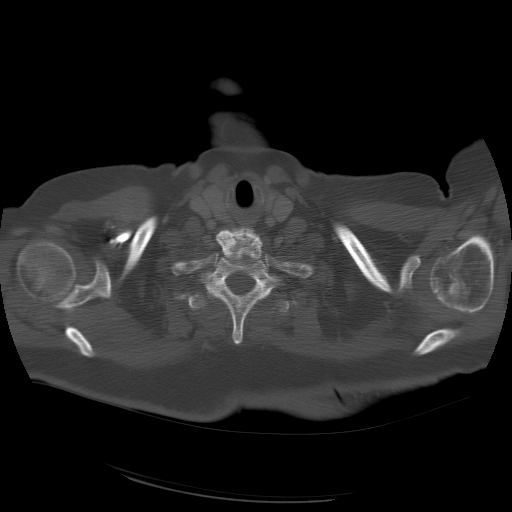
Picture 1: CT, axial slice, bone window (W 1800, L 400), mean of 3 thin slices.
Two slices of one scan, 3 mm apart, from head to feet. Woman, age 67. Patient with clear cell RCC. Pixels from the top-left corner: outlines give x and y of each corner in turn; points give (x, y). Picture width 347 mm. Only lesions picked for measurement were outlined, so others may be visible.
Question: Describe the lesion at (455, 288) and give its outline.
Answer: Outer part of the lesion in the left humerus, 14 × 11 mm; <outline>455 277 459 277 464 280 466 288 463 294 457 296 452 296 450 294 452 279</outline>.
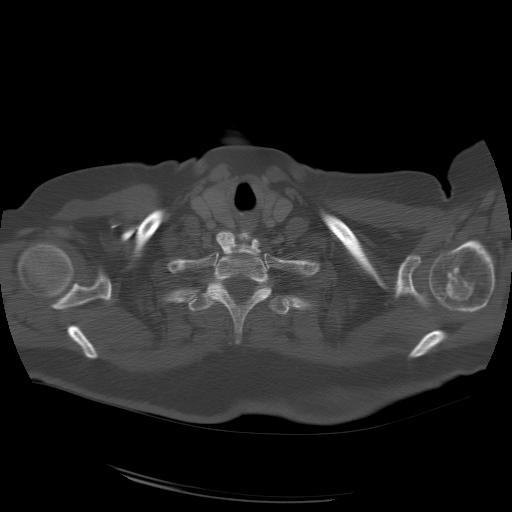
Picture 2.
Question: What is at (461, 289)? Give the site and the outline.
Answer: Lesion in the left humerus, 22 × 17 mm; <outline>456 269 460 269 463 275 466 276 468 284 471 286 472 291 469 298 467 299 451 298 448 297 447 294 447 286 450 282 449 275 451 271</outline>.